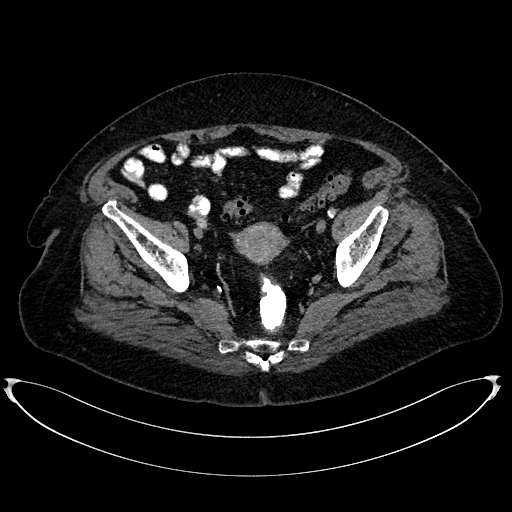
Contrast-enhanced CT (venous phase), axial slice, soft-tissue window (W 360, L 60).
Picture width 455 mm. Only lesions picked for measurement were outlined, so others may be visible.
- Uterus with the tumor inside it: 4.7 × 3.8 cm, about 65 HU
Tissue diagnosis of the tumor in the uterus: endometrioid endometrial carcinoma.